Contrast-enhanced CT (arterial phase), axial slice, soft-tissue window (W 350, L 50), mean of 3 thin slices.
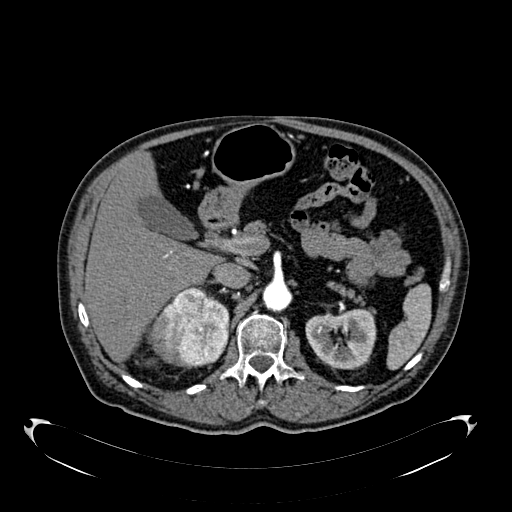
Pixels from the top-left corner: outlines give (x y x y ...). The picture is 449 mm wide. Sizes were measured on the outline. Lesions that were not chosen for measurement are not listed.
Outer part of the right renal mass: 4.6 cm in long axis; outline (161 317 171 329 176 342 179 363 178 366 163 359 152 366 146 364 146 360 157 354 148 342 148 333 155 321). The picture shows a mass in the right kidney, 7.0 × 5.5 cm, mean 125 HU; outline (189 288 198 288 222 303 229 316 229 333 224 349 215 361 199 366 188 366 180 361 176 335 163 312 175 295).
Tissue diagnosis of the mass in the right kidney: clear cell RCC.